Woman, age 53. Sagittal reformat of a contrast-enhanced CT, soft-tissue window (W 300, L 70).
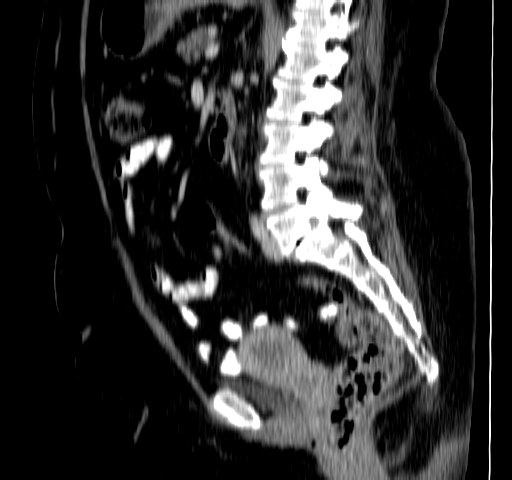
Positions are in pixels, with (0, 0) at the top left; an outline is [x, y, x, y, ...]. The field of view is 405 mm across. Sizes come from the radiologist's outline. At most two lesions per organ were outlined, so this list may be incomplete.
Endometrial mass: 66 × 30 mm, about 65 HU; outline [264, 335, 277, 335, 282, 338, 293, 355, 286, 372, 313, 376, 320, 383, 320, 391, 314, 394, 297, 393, 285, 373, 269, 372, 256, 366, 248, 347, 253, 341].
Pathology of the endometrial mass: endometrioid adenocarcinoma of the endometrium.